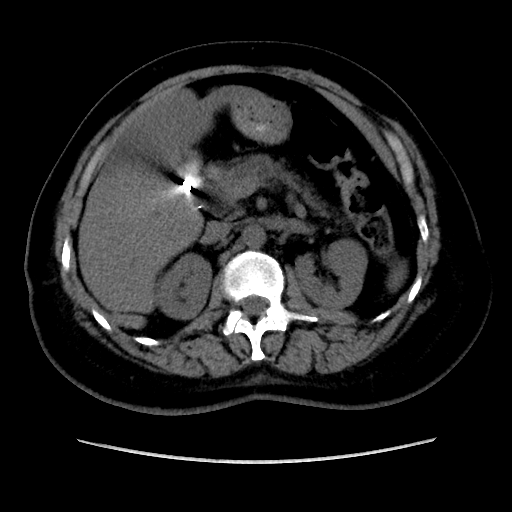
Picture 1: CT, axial slice, soft-tissue window.
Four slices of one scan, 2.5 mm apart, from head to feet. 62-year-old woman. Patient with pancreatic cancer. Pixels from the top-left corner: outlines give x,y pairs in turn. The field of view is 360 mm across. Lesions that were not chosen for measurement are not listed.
- Outer part of the retroperitoneal lymph node: 16 × 6 mm; outline (239,209,242,209,245,212,243,215,230,220,226,220,224,219,225,215,229,213)
- Pancreatic mass: 14 × 11 mm; outline (240,164,246,164,249,169,249,173,243,179,235,179,231,174,231,169)
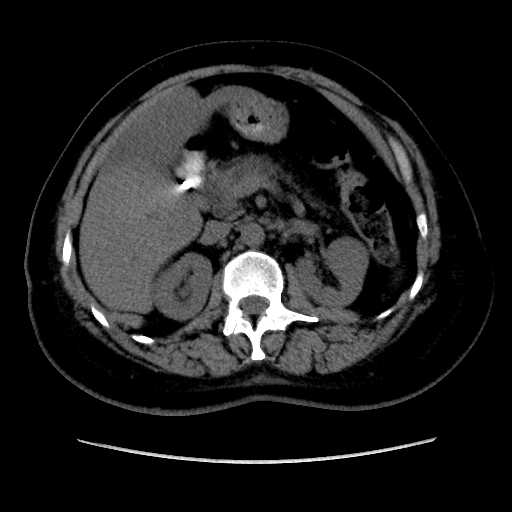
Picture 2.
- Edge of the retroperitoneal lymph node: 6 mm in short axis; outline (243,210,242,214,237,218,229,220,225,219,226,215,233,212)
- Pancreatic mass: 15 mm in long axis; outline (242,163,246,164,248,172,244,179,233,180,229,177,228,173,232,167)
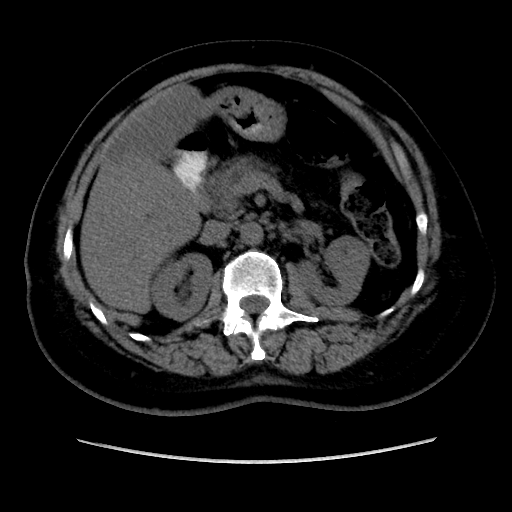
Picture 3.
- Edge of the retroperitoneal lymph node: 12 × 5 mm; outline (242,209,244,211,244,213,240,217,235,219,230,219,228,217,239,210)
- Pancreatic mass: 17 × 14 mm; outline (241,162,246,164,248,171,247,174,241,180,231,181,226,179,225,170,230,164)
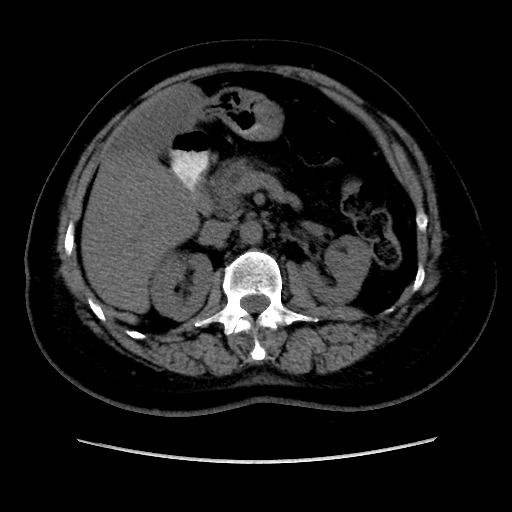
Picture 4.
- Pancreatic mass: 19 × 15 mm; outline (235,161,244,162,247,166,248,171,241,181,236,183,231,183,224,180,223,177,223,170,227,164)
- Edge of the retroperitoneal lymph node: 12 × 4 mm; outline (243,208,243,211,234,218,230,218,232,213)